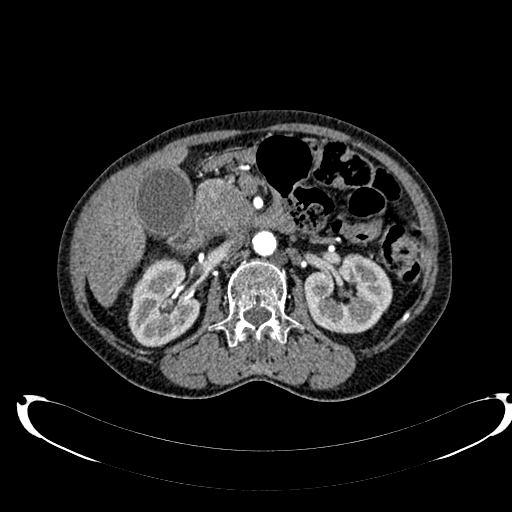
Picture 1: Contrast-enhanced CT, axial slice, soft-tissue window (W 350, L 50).
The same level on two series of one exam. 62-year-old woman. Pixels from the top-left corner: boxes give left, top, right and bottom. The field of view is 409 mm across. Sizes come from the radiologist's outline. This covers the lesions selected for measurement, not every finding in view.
Tumor in the head of the pancreas: 41 × 28 mm, averaging 60 HU; <box>210 184 253 227</box>.
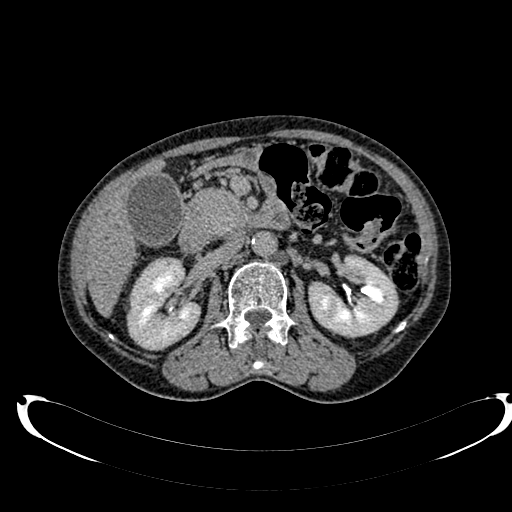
Picture 2: Contrast-enhanced CT, axial slice, soft-tissue window (W 350, L 50).
The picture shows a tumor in the head of the pancreas, 32 × 21 mm, mean 75 HU; <box>210 191 245 221</box>.
Mean attenuation of the tumor in the head of the pancreas: 60 HU on picture 1 and 75 HU on picture 2.
Pathology of the tumor in the head of the pancreas: ductal adenocarcinoma of the pancreas.